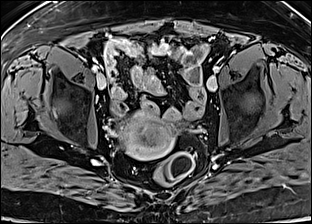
Picture 1: Post-contrast fat-suppressed T1-weighted MRI, axial slice.
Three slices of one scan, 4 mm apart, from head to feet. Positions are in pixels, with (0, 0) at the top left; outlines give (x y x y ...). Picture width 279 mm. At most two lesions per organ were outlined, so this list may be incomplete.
- Uterus (wall and tumor together): 49 mm in long axis; outline (147 112 173 125 175 141 168 154 157 159 143 160 126 153 123 146 123 134 134 113)
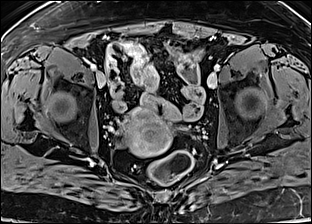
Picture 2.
- Uterus (wall and tumor together): 46 mm in long axis; outline (141 107 157 114 170 127 172 139 167 149 159 154 150 156 139 156 132 151 129 147 127 136 130 116 135 109)
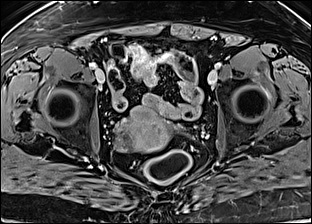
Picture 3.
- Uterus (wall and tumor together): 46 × 35 mm; outline (138 105 151 108 167 125 169 137 165 146 157 150 147 151 135 149 134 144 135 136 130 121 130 110 133 106)
Pathology of the tumor in the uterus: endometrial carcinoma, endometrioid type.